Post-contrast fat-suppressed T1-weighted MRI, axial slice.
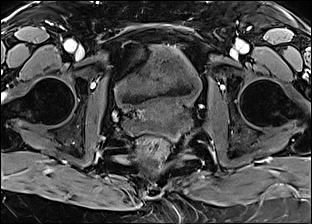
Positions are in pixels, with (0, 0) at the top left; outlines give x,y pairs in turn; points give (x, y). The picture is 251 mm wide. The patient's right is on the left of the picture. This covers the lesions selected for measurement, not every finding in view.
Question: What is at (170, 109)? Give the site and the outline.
Answer: Outer part of the uterus, 2.5 × 2.0 cm; outline (169,102,174,106,175,114,168,124,162,125,146,117,147,106,155,103).